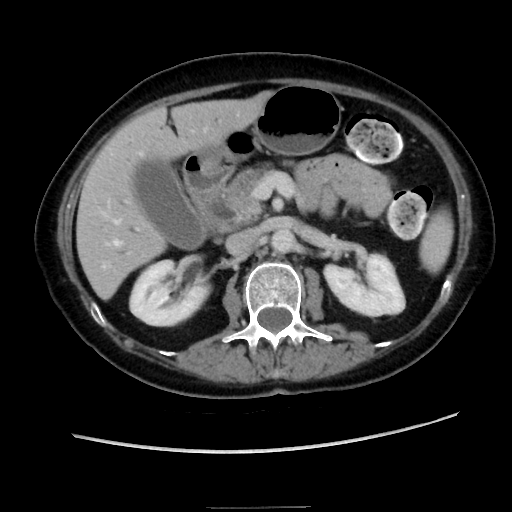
Picture 1: Venous-phase CT, axial slice, soft-tissue window (W 360, L 60).
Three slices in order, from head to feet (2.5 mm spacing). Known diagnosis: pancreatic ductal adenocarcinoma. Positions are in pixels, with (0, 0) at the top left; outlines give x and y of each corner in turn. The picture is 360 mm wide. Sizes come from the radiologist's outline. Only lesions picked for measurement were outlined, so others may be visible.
- Pancreatic head mass: 30 mm in long axis; <outline>228 187 241 189 257 199 261 206 261 214 240 214 228 208 226 205 226 193</outline>
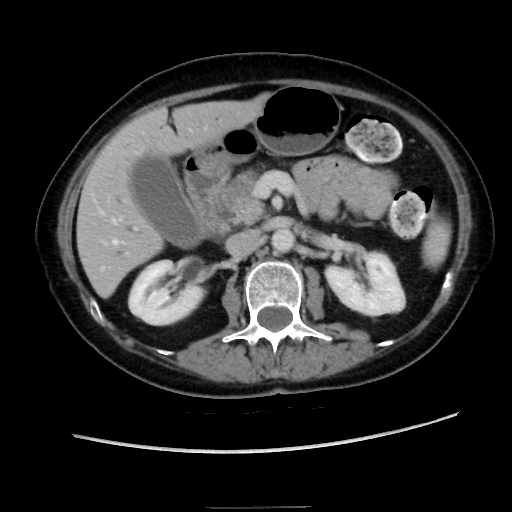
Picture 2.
- Pancreatic head mass: 33 mm in long axis; <outline>228 190 235 190 261 200 266 209 264 216 252 223 243 222 235 211 223 206 223 194</outline>
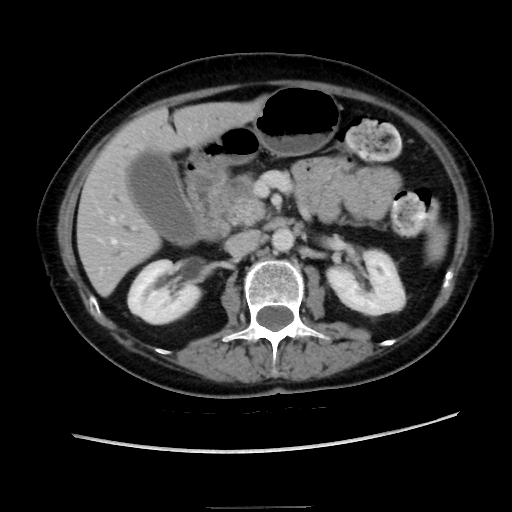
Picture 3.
- Pancreatic head mass: 42 × 26 mm; <outline>241 184 253 198 265 205 265 213 261 218 249 222 231 221 212 209 210 192 212 187</outline>